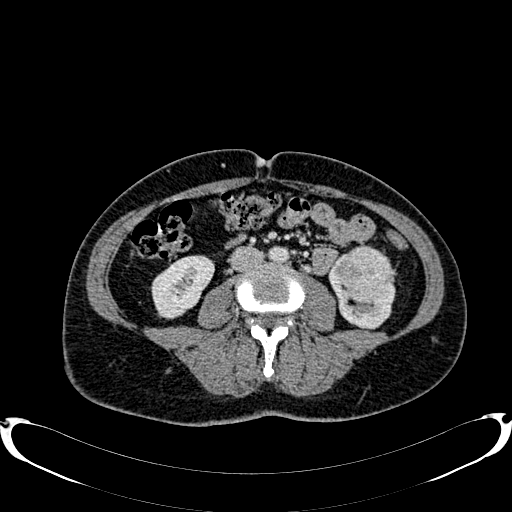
Picture 1: Venous-phase CT, axial slice, soft-tissue window (W 350, L 50).
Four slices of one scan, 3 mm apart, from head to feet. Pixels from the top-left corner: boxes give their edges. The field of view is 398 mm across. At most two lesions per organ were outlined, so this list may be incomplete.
Measured lesion:
- Tumor in the left kidney: 45 mm in long axis, averaging 115 HU; box (left=335, top=247, right=390, bottom=303)
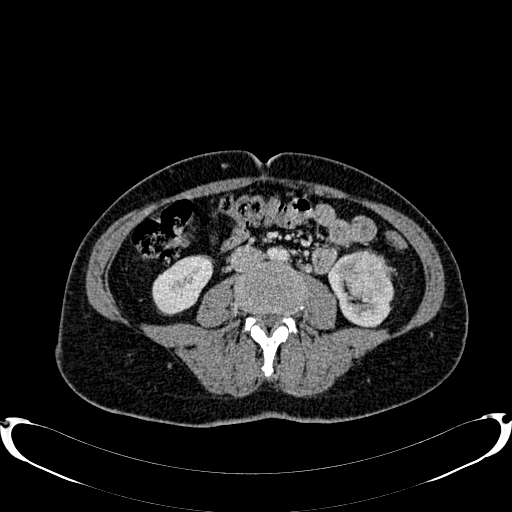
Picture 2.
- Tumor in the left kidney: 37 × 36 mm, about 105 HU; box (left=338, top=251, right=384, bottom=298)
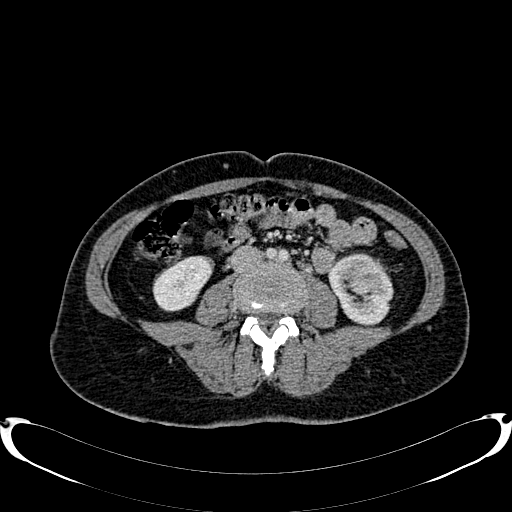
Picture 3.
- Outer part of the tumor in the left kidney: 30 mm in long axis; box (left=342, top=259, right=377, bottom=294)
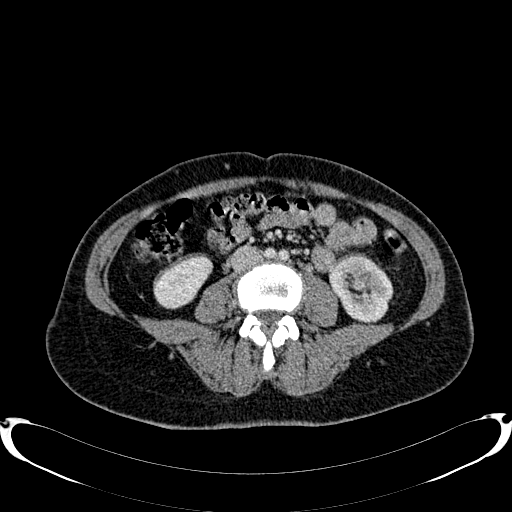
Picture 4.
- Edge of the tumor in the left kidney: 18 × 17 mm; box (left=349, top=269, right=369, bottom=290)
The tumor in the left kidney proved to be renal cell carcinoma of the clear cell type.